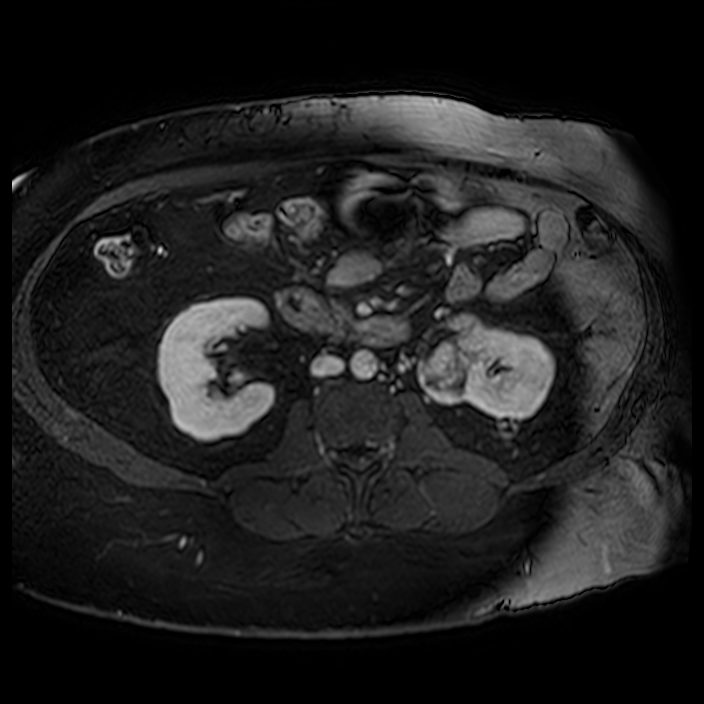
Axial slice of a post-contrast fat-suppressed T1-weighted MRI.
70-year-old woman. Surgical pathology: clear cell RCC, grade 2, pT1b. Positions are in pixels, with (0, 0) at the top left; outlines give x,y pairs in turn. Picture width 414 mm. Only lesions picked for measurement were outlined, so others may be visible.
The picture shows a tumor in the left kidney, 5.7 × 3.8 cm; outline (460,313,472,313,482,321,485,329,485,347,478,371,461,396,448,402,435,401,424,393,418,380,417,354,420,342,425,333,442,320).